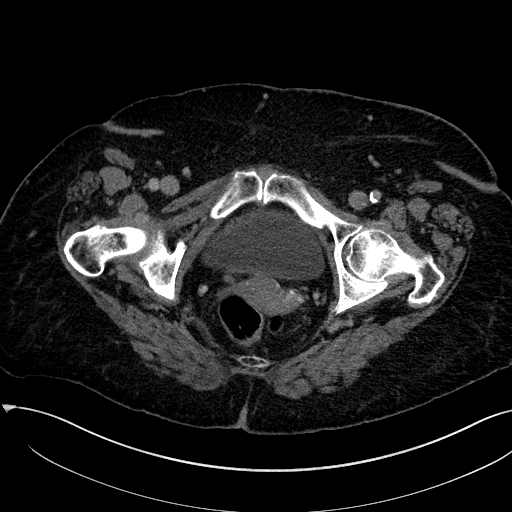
Picture 1: Contrast-enhanced CT, axial slice, soft-tissue window (W 400, L 90).
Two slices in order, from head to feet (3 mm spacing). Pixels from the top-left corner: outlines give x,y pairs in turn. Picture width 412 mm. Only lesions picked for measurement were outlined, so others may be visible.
The uterus (wall and tumor together) is seen (52 × 28 mm, mean 45 HU); outline (255,276,272,278,292,296,297,307,285,314,270,316,242,294,237,285).
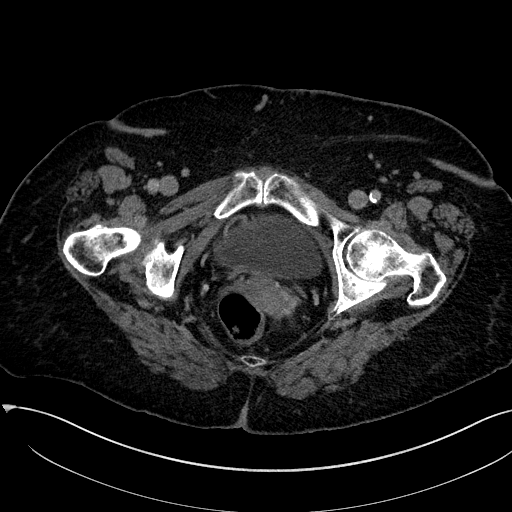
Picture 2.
The uterus (wall and tumor together) is seen (47 × 28 mm, mean 45 HU); outline (261,274,277,280,295,298,295,309,283,316,265,313,244,289,246,278).
Tissue diagnosis of the tumor in the uterus: endometrioid endometrial carcinoma.